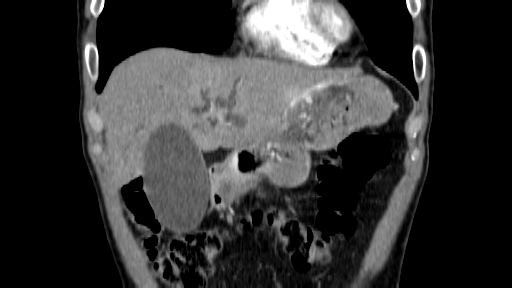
TECHNIQUE: Coronal reformat of a contrast-enhanced CT (arterial phase), soft-tissue window (W 350, L 50).
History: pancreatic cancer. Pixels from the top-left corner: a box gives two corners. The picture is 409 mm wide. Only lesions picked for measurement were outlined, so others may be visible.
FINDINGS: Mass in the pancreas: 3.1 × 2.1 cm; box x1=215 y1=178 x2=250 y2=204.